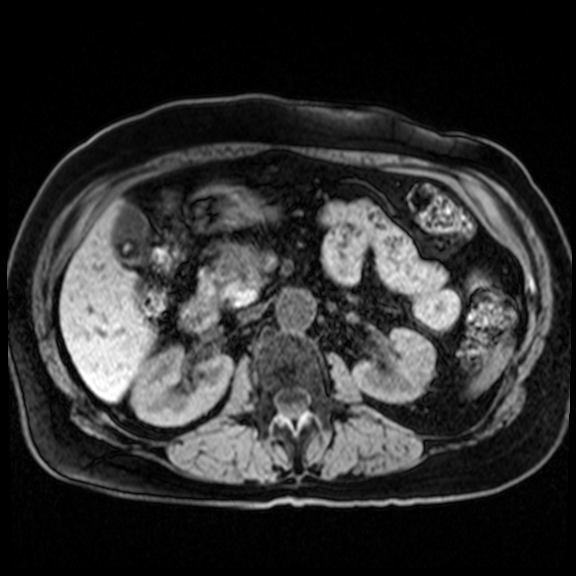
Fat-suppressed T1-weighted MRI, axial slice.
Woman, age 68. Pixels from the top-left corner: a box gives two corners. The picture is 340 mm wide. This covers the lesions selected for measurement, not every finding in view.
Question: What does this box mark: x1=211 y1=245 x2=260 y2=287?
Answer: Mass in the pancreas, 3.2 × 2.1 cm.